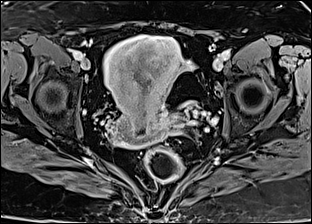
Picture 1: Post-contrast fat-suppressed T1-weighted MRI, axial slice.
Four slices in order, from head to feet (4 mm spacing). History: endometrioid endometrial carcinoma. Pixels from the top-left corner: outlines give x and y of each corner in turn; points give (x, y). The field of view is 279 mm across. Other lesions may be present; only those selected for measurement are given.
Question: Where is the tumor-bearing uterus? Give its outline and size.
Answer: <outline>140 34 171 37 181 54 177 72 159 113 158 126 154 135 145 140 137 140 130 134 125 117 104 82 104 53 108 47</outline>, 9.7 cm in long axis.
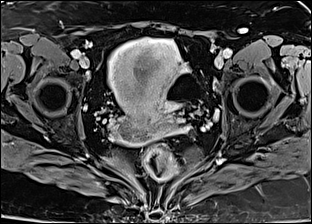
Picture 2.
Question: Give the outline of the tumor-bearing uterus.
Answer: <outline>145 37 172 39 181 55 181 68 166 92 156 122 147 129 139 129 132 124 109 87 107 62 117 47 130 40</outline>, 8.6 × 6.2 cm.
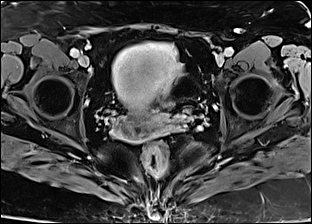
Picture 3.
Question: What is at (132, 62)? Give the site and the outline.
Answer: Tumor-bearing uterus, 7.2 × 5.0 cm; <outline>145 41 172 43 178 53 177 66 146 110 134 114 119 99 112 82 111 70 116 56 124 48</outline>.
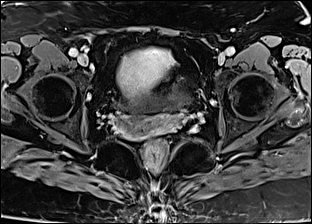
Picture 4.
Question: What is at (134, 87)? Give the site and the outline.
Answer: Uterus, 5.9 cm in long axis; <outline>157 46 168 49 172 54 172 61 161 79 140 100 132 102 126 100 116 78 117 68 122 59 129 53 145 47</outline>.